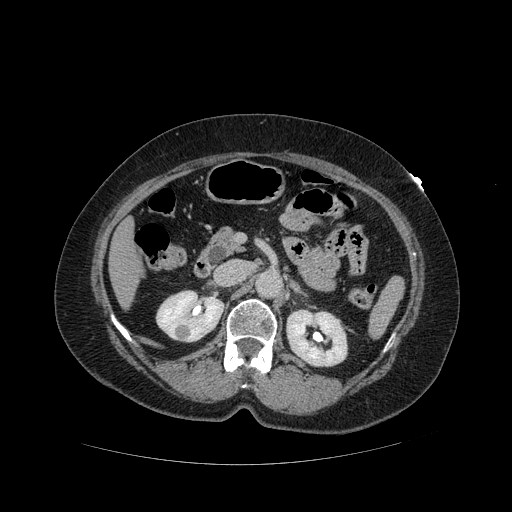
Axial slice of a delayed-phase CT, soft-tissue window (W 400, L 50).
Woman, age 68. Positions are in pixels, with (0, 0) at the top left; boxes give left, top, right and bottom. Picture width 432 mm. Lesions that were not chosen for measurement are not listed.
Measured lesion: The picture shows a right renal mass, 15 × 14 mm, averaging 80 HU; <box>174 323 189 339</box>.
The right renal mass proved to be clear cell RCC.